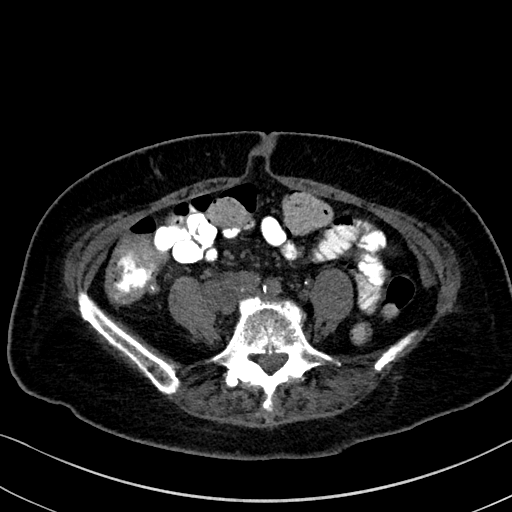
Picture 1: Axial slice of a CT, soft-tissue window (W 450, L 110).
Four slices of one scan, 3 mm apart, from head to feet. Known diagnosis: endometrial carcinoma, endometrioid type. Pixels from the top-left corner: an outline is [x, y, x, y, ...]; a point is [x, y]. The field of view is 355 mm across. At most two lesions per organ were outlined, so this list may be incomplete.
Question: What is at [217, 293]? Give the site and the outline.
Answer: Right retroperitoneal lymph node, 14 mm in short axis, about 45 HU; outline [211, 280, 219, 283, 223, 292, 222, 304, 215, 311, 210, 311, 202, 294, 202, 284].
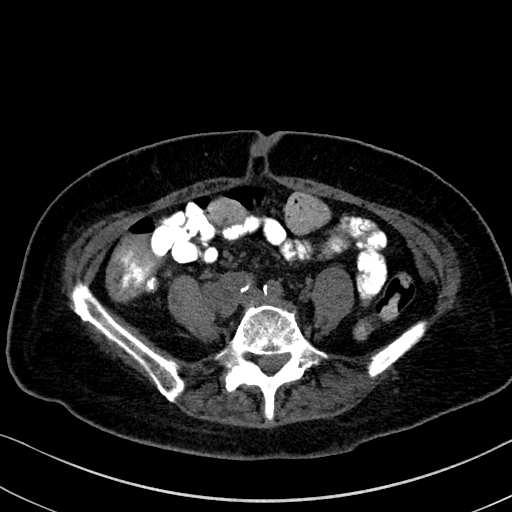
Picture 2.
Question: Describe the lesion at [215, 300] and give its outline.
Answer: Right retroperitoneal lymph node, 21 × 14 mm, averaging 45 HU; outline [215, 281, 220, 284, 223, 300, 216, 310, 209, 308, 203, 295, 202, 288, 205, 282].
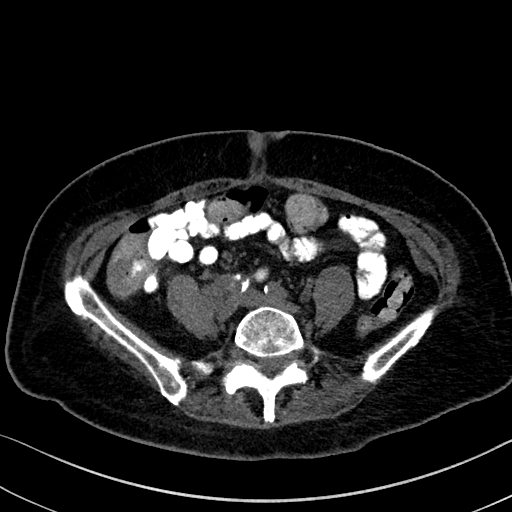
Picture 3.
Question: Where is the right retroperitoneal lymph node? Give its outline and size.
Answer: Outline [205, 284, 216, 285, 219, 292, 219, 310, 214, 313, 207, 311, 201, 301, 202, 288], 22 × 14 mm, mean 45 HU.
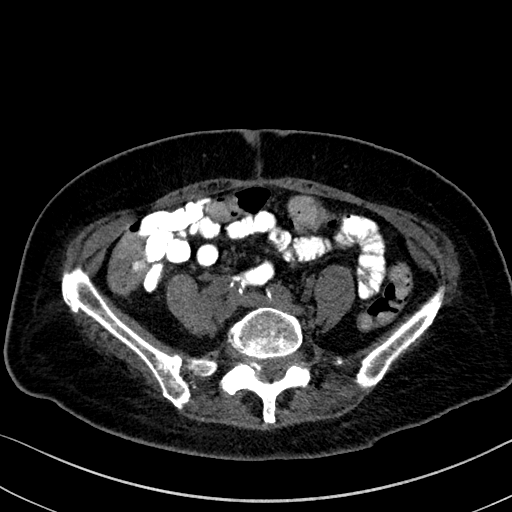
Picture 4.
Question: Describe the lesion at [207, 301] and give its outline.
Answer: Edge of the right retroperitoneal lymph node, 17 × 5 mm; outline [204, 289, 212, 303, 212, 311, 208, 310, 203, 300].